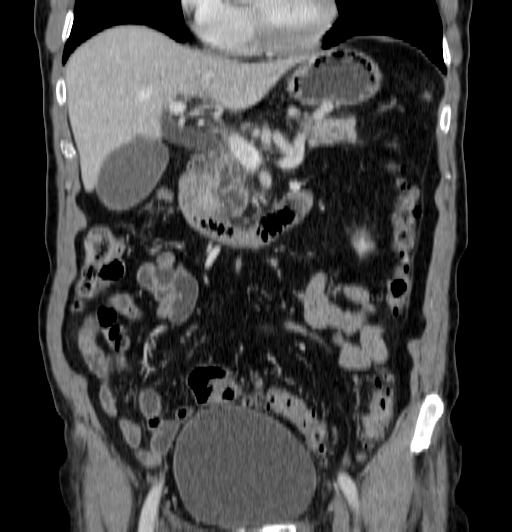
CT, coronal reformat, soft-tissue window (W 360, L 60).
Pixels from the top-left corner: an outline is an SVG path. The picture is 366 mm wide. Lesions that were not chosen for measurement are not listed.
The outlined region in the pancreas is seen (5.0 cm in long axis, mean 55 HU); outline M210 154H231L244 161L251 172L243 212L235 219H220L200 205L202 180L197 172L202 170Z.